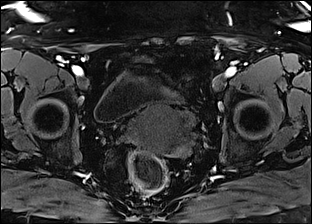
Picture 1: Post-contrast fat-suppressed T1-weighted MRI, axial slice.
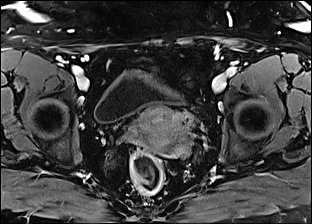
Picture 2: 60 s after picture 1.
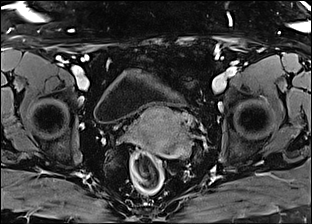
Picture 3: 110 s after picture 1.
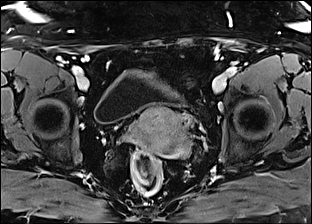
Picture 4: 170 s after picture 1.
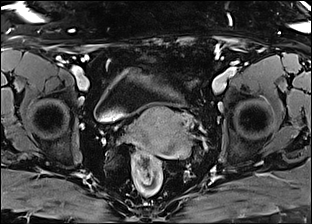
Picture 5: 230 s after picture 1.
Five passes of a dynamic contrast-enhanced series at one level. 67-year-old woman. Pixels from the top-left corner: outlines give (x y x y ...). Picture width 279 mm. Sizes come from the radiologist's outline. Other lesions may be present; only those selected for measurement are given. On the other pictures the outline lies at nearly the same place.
Uterus: 41 × 33 mm; outline (156 106 164 106 170 109 175 116 179 128 177 139 163 150 157 150 150 146 138 124 139 115 148 108).
Compared with picture 1, the uterus has a signal of 1.8× on picture 2, 1.9× on picture 3, 2.0× on picture 4 and 2.1× on picture 5.